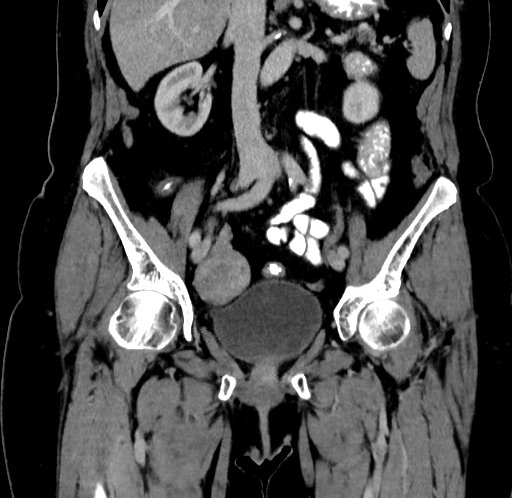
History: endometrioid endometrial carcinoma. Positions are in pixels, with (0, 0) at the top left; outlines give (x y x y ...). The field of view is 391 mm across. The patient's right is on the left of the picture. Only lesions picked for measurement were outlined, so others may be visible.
The uterus with the tumor inside it is seen (53 mm in long axis, about 70 HU); outline (231 239 233 249 241 253 248 263 248 283 245 289 226 304 210 304 197 293 193 284 198 262 216 249 217 241).
Coronal reformat of a venous-phase CT, soft-tissue window (W 300, L 70).